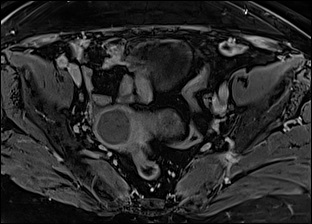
Picture 1: Post-contrast fat-suppressed T1-weighted MRI, axial slice.
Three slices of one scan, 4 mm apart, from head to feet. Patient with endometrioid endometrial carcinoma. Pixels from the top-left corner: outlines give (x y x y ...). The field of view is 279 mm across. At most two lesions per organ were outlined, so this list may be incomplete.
FINDINGS: The uterus (wall and tumor together) is seen (8.3 cm in long axis); outline (122 104 136 112 172 109 178 115 183 131 175 136 146 139 136 149 126 152 103 145 91 128 99 110 109 105).
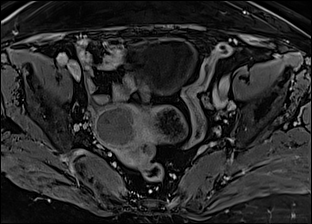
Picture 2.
FINDINGS: Uterus (wall and tumor together): 8.7 cm in long axis; outline (129 103 145 108 171 105 184 115 188 132 186 138 177 143 155 145 155 152 152 158 141 165 130 167 123 165 113 152 97 141 92 125 96 111 106 104).
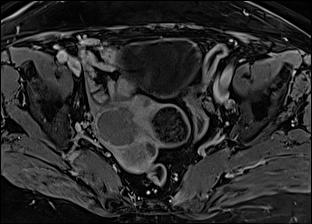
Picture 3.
FINDINGS: Uterus (wall and tumor together): 8.8 × 7.1 cm; outline (142 95 159 103 177 105 189 121 189 138 177 147 158 148 155 160 147 171 127 171 118 164 111 151 98 142 93 132 94 116 105 103).